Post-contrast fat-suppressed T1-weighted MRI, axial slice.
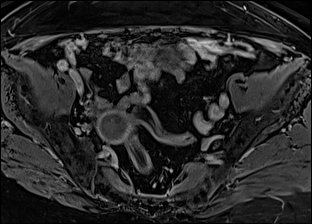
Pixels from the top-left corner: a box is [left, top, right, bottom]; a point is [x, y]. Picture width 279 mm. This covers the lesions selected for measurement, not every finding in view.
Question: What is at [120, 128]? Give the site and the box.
Answer: Outer part of the uterus, 38 × 30 mm; box [96, 110, 137, 143].